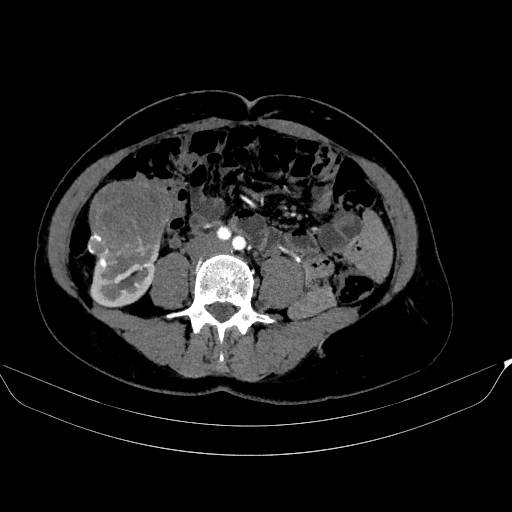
Picture 1: Arterial-phase CT, axial slice, soft-tissue window (W 300, L 70).
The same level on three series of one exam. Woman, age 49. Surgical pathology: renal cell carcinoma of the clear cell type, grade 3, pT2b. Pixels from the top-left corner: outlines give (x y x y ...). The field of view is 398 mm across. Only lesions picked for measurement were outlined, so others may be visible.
The picture shows the edge of the right renal lesion, 3.1 × 1.4 cm; outline (94 234 98 236 116 258 117 263 112 268 106 270 103 269 99 264 97 256 88 250 87 242 90 235). The picture shows a right renal mass, 6.7 × 6.0 cm, averaging 45 HU; outline (118 181 153 184 163 188 172 202 171 215 156 242 141 254 133 256 114 254 90 226 90 209 94 196 106 184).
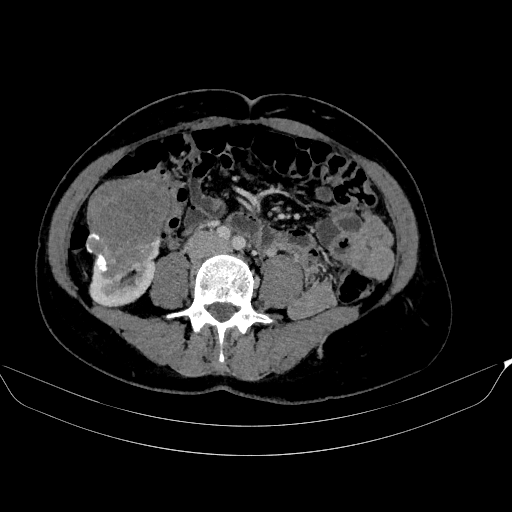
Picture 2: Venous-phase CT, axial slice, soft-tissue window (W 300, L 70).
A right renal lesion is seen (3.1 cm in long axis, about 120 HU); outline (91 234 96 235 109 245 115 254 115 262 114 266 106 271 100 270 97 267 94 256 88 251 86 247 86 239). A right renal mass is seen (6.7 cm in long axis, mean 50 HU); outline (139 179 153 182 168 194 168 208 161 227 148 241 132 246 114 245 89 227 87 208 91 196 101 185 113 180).
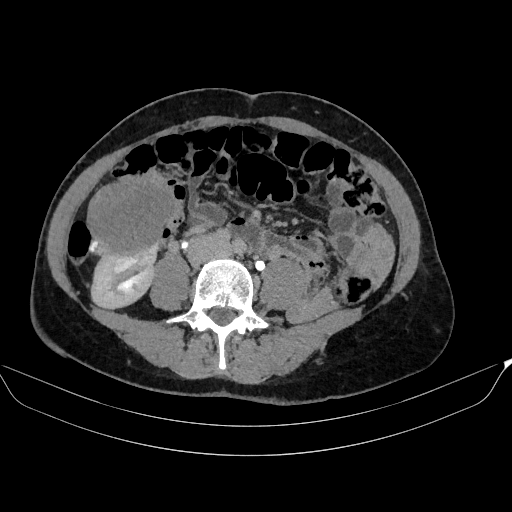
Picture 3: Axial slice of a contrast-enhanced CT (delayed phase), soft-tissue window (W 350, L 50).
The picture shows the outer part of the right renal lesion, 1.6 × 0.9 cm; outline (95 240 104 248 105 256 90 251 90 241). A right renal mass is seen (7.1 × 5.8 cm, averaging 40 HU); outline (129 179 147 179 164 183 173 195 174 209 153 245 139 252 122 255 107 250 94 237 87 223 87 215 92 199 100 189).
The right renal mass measures 45 HU on picture 1 (arterial phase), 50 HU on picture 2 (venous phase) and 40 HU on picture 3 (delayed phase).